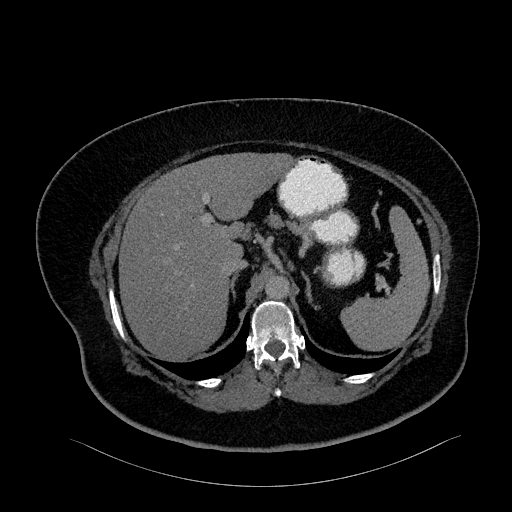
Picture 1: Axial slice of a CT, soft-tissue window (W 400, L 90).
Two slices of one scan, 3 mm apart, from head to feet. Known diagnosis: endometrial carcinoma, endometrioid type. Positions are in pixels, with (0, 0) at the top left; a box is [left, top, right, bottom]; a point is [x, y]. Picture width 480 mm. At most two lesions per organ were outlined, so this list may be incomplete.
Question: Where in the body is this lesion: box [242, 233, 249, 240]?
Answer: Outer part of the perihepatic lymph node, 9 × 7 mm.
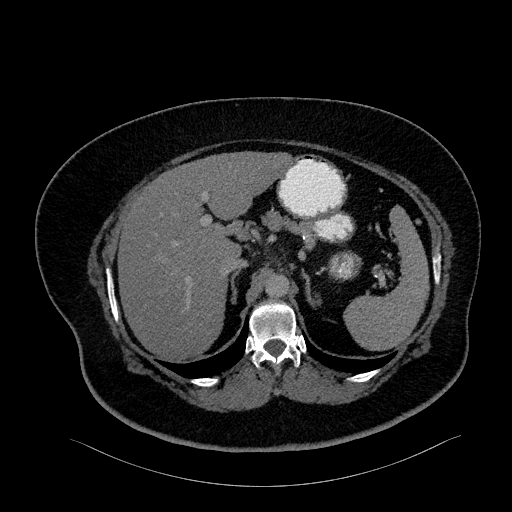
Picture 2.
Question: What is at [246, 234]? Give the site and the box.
Answer: Perihepatic lymph node, 15 × 13 mm, mean 60 HU; box [235, 228, 250, 241].